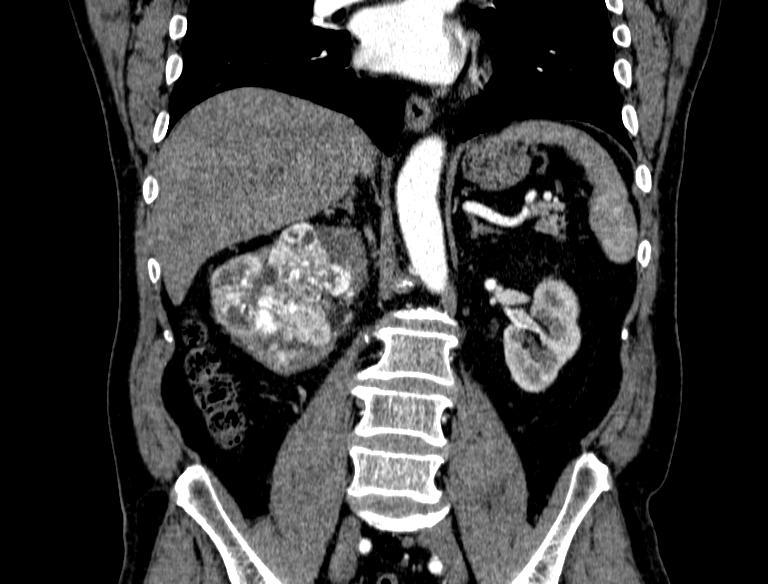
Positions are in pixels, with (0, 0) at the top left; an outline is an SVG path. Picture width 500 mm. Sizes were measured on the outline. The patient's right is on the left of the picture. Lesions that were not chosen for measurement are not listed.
[{"finding": "outlined region in the right kidney", "details": "110 × 87 mm", "outline": "M297 221L347 227L360 237L367 267L361 291L353 299L336 300L332 303L331 315L329 317L334 335L338 337L327 357L308 369L288 376H280L261 365L232 343L216 323L210 303L211 277L219 264L271 242L279 237L283 229Z"}]
Contrast-enhanced CT (arterial phase), coronal reformat, soft-tissue window (W 300, L 70).